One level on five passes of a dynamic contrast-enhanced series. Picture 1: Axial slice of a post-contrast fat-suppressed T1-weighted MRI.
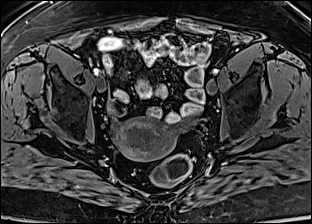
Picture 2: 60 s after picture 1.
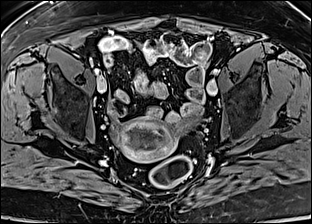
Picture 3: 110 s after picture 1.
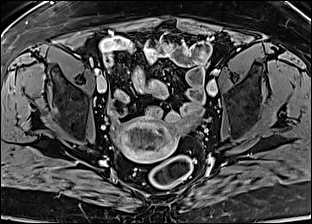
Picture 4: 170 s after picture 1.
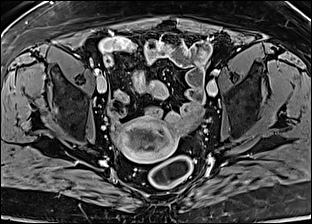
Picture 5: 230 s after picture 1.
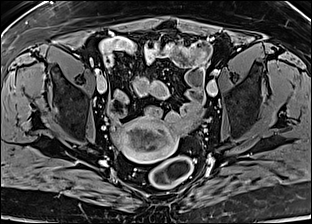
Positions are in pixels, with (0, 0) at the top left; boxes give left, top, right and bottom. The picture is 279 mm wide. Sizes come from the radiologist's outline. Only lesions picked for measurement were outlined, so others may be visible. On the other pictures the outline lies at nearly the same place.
FINDINGS: The picture shows the uterus (wall and tumor together), 5.5 cm in long axis; <box>118 117 178 163</box>.
Signal of the uterus (wall and tumor together), relative to picture 1: 1.5× on picture 2, 1.7× on picture 3, 1.7× on picture 4 and 1.7× on picture 5.
IMPRESSION: Pathology of the tumor in the uterus: endometrial carcinoma, endometrioid type.